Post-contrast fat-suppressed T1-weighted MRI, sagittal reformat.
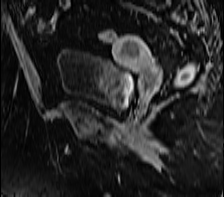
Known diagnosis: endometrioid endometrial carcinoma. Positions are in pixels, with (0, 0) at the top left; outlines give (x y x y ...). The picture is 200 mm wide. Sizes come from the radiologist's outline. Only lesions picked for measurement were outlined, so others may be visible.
- Uterus with the tumor inside it: 5.4 cm in long axis; outline (126 34 135 34 147 44 155 60 154 72 158 77 155 84 144 86 138 74 114 60 112 48 116 38)